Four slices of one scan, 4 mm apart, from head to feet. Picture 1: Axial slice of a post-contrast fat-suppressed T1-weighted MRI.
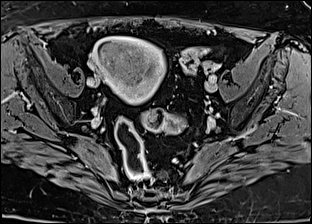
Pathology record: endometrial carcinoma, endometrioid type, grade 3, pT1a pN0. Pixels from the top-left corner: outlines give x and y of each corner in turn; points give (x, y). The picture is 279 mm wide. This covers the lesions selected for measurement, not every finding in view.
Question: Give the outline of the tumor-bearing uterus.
Answer: <outline>113 36 130 37 152 43 160 49 165 62 164 74 149 99 139 104 130 104 107 84 93 58 93 49 99 39</outline>, 7.0 × 5.6 cm.
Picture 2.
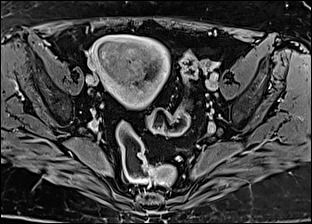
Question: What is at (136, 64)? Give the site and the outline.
Answer: Tumor-bearing uterus, 7.3 × 6.4 cm; <outline>102 37 146 37 158 41 167 51 169 57 167 75 153 100 138 109 127 107 104 85 91 59 92 47</outline>.
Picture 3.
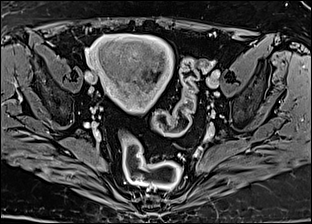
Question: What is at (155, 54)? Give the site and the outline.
Answer: Tumor-bearing uterus, 7.9 × 7.1 cm; <outline>103 35 150 35 161 39 171 48 171 73 158 97 143 113 130 113 110 98 91 65 91 48</outline>.
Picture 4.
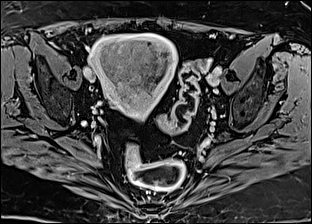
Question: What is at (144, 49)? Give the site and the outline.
Answer: Tumor-bearing uterus, 8.6 × 7.4 cm; <outline>126 33 154 34 168 39 175 49 176 62 171 78 143 122 133 120 107 100 92 68 91 49 102 36</outline>.